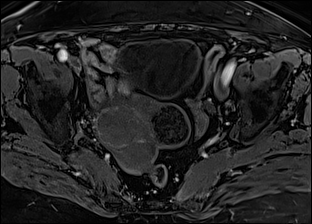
Picture 1: Axial slice of a post-contrast fat-suppressed T1-weighted MRI.
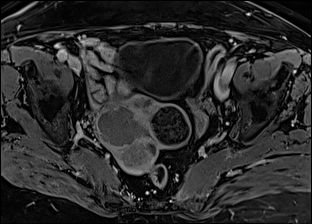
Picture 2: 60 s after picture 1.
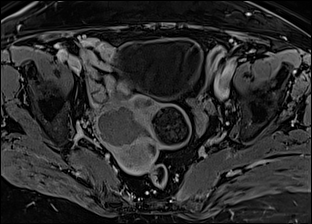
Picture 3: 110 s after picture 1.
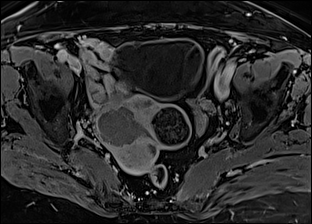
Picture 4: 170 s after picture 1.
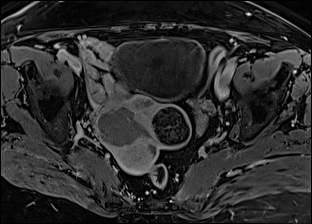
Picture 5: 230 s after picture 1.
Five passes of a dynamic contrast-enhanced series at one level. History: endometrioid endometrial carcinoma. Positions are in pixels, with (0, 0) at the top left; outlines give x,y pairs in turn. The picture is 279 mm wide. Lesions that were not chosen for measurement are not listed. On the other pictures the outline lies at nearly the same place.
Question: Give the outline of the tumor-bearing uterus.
Answer: Outline (142,95,158,104,177,106,189,121,189,141,180,147,160,149,153,168,143,174,133,175,122,171,112,154,98,141,94,130,96,111,109,98,128,99), 8.8 × 7.2 cm.
Signal of the tumor-bearing uterus, relative to picture 1: 1.4× on picture 2, 1.5× on picture 3, 1.5× on picture 4 and 1.5× on picture 5.